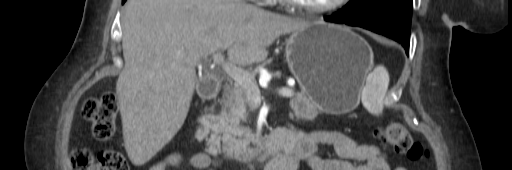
Arterial-phase CT, coronal reformat, soft-tissue window (W 400, L 40).
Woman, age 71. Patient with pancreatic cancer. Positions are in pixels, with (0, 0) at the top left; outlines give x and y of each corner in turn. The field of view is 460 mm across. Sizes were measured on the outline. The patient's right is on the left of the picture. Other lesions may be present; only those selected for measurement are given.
Measured lesion: The picture shows a pancreatic mass, 23 × 11 mm, mean 40 HU; <outline>216 99 238 100 234 104 240 105 234 109 224 110 223 106 234 105 223 104</outline>.